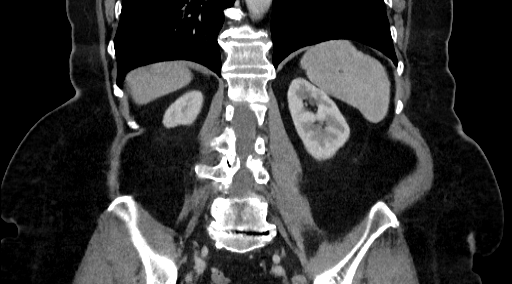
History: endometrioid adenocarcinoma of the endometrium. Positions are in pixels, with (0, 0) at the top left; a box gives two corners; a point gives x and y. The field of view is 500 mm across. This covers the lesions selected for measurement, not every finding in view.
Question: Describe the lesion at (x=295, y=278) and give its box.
Answer: Part of the left iliac lymph node at the edge of the picture; box x1=291 y1=275 x2=307 y2=283.
Contrast-enhanced CT (venous phase), coronal reformat, soft-tissue window (W 350, L 50).